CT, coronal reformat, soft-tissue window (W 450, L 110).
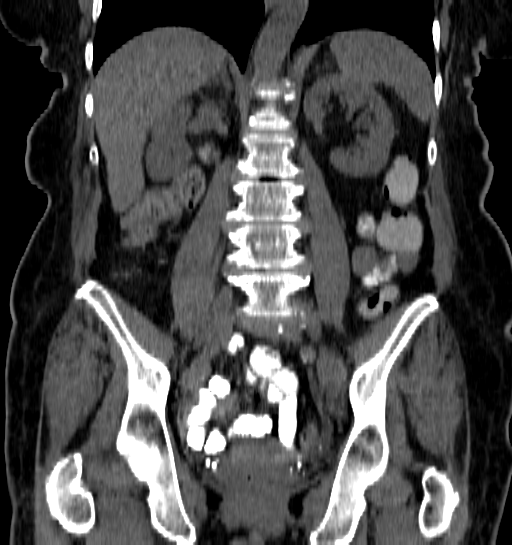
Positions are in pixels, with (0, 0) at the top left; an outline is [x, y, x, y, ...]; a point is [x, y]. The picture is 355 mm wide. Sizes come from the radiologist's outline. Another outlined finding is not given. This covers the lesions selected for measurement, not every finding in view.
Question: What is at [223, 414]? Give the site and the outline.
Answer: Uterus with the tumor inside it (part 1 of 2), 23 × 15 mm; outline [229, 394, 235, 394, 239, 399, 235, 404, 238, 413, 232, 416, 228, 422, 219, 422, 213, 414, 215, 408, 219, 404, 220, 399].
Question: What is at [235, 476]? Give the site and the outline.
Answer: Uterus with the tumor inside it (part 2 of 2), 56 mm in long axis, about 50 HU; outline [233, 446, 247, 446, 253, 450, 277, 454, 289, 459, 295, 481, 293, 483, 219, 483, 215, 478, 215, 472, 220, 464, 228, 460].
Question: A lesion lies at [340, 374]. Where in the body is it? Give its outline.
Answer: Left iliac lymph node, 50 × 20 mm, mean 35 HU; outline [322, 350, 335, 351, 346, 368, 347, 410, 339, 419, 328, 413, 326, 391, 318, 378, 317, 356].
The tumor in the uterus proved to be endometrioid adenocarcinoma of the endometrium.